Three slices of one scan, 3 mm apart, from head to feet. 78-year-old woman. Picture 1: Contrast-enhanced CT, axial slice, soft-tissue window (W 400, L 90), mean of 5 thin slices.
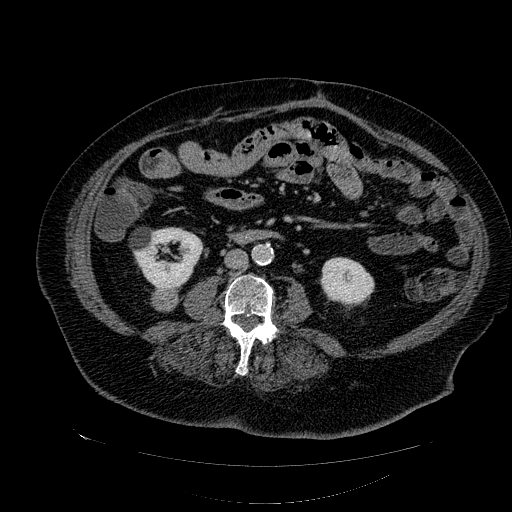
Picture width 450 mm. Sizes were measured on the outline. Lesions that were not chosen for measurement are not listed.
Right renal mass: 25 mm in long axis, averaging 85 HU.
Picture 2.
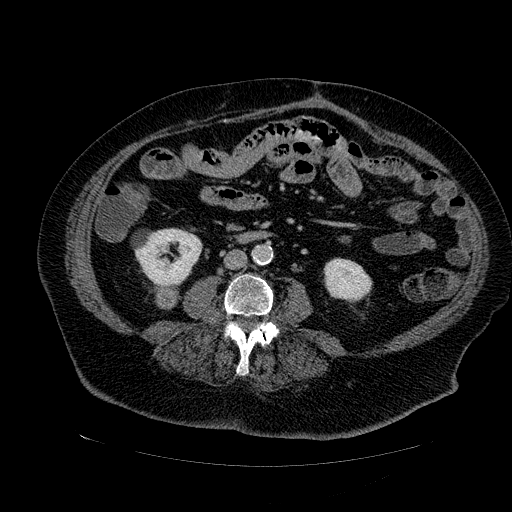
The picture shows a right renal mass, 21 mm in long axis, about 85 HU.
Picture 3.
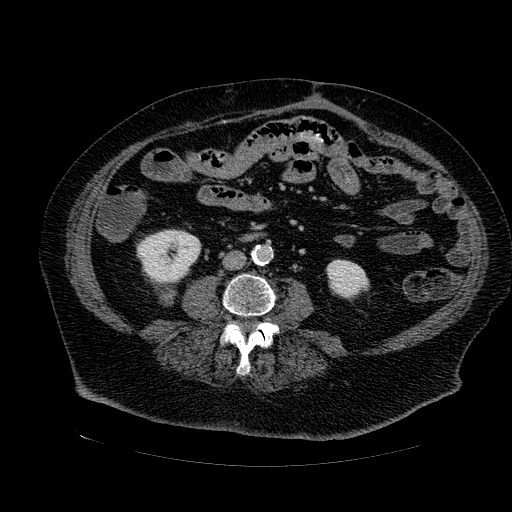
Outer part of the right renal mass: 13 mm in long axis.
The right renal mass proved to be renal cell carcinoma of the clear cell type.